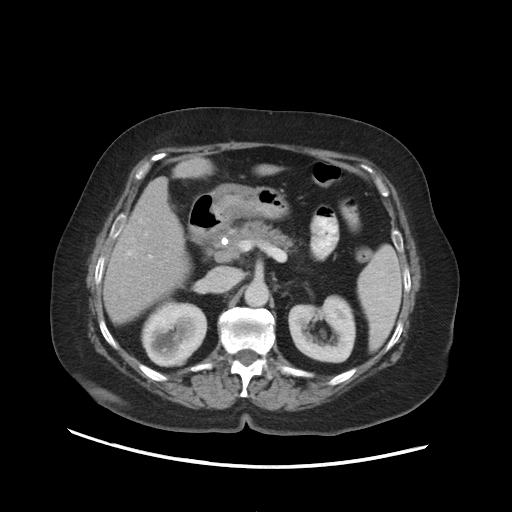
Picture 1: Axial slice of a contrast-enhanced CT, soft-tissue window (W 400, L 40).
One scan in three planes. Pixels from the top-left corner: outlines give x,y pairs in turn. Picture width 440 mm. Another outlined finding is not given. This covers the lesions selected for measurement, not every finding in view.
The picture shows a retroperitoneal lymph node, 2.1 × 1.1 cm, about 80 HU; outline (233,248,238,252,238,255,235,259,229,261,217,262,215,259,215,254,218,251).
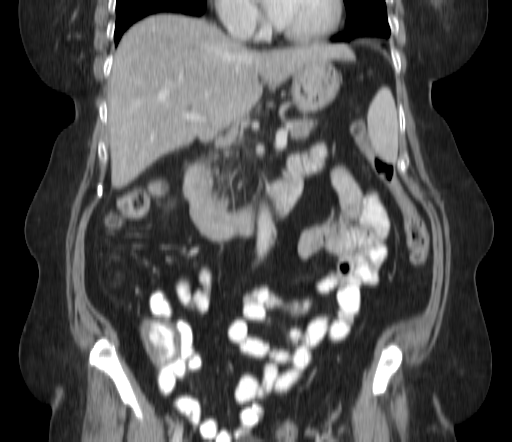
Picture 2: Contrast-enhanced CT, coronal reformat, soft-tissue window (W 400, L 40).
Retroperitoneal lymph node: 2.2 × 1.5 cm, mean 70 HU; outline (228,128,232,128,235,131,236,139,232,147,234,150,225,150,221,147,215,147,215,137,226,135).
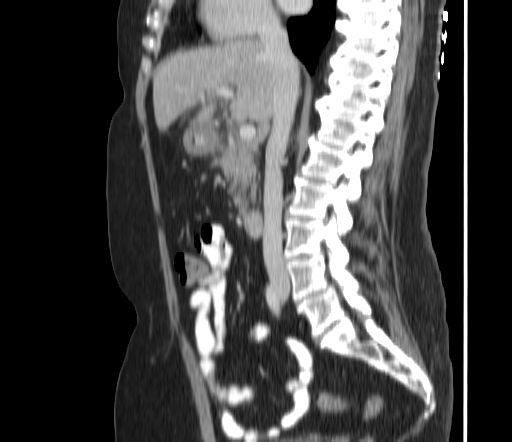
Picture 3: Contrast-enhanced CT, sagittal reformat, soft-tissue window (W 400, L 40).
Retroperitoneal lymph node: 1.1 cm in short axis, about 80 HU; outline (260,125,269,125,269,130,266,138,261,142,259,150,248,150,248,143,255,139).
Over the whole scan the retroperitoneal lymph node measures 2.1 × 1.1 cm across and 2.2 cm from top to bottom, about 2.9 mL.